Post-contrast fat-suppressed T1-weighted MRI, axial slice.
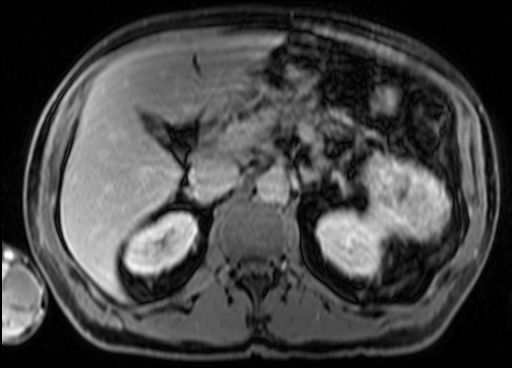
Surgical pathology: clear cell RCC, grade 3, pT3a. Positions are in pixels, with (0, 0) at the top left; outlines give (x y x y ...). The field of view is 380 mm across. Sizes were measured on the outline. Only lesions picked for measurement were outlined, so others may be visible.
Mass in the left kidney: 64 × 52 mm; outline (387 158 427 167 441 188 441 207 436 221 414 233 401 233 391 228 371 207 372 194 364 184 368 167).